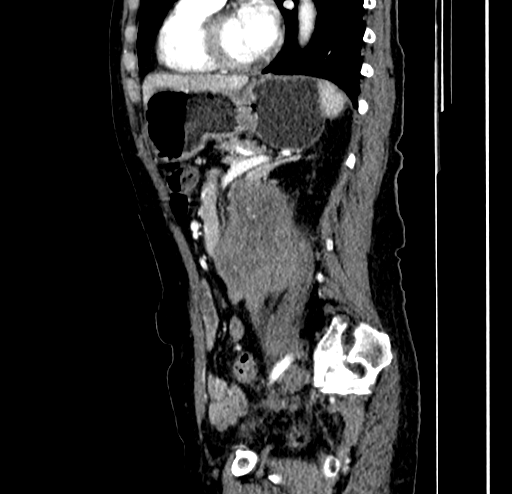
Sagittal reformat of a contrast-enhanced CT, soft-tissue window (W 300, L 70).
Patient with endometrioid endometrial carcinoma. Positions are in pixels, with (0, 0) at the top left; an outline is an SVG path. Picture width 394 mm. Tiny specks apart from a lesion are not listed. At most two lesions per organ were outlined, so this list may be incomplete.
[{"finding": "lesion in the retroperitoneum", "details": "34 × 5 mm", "outline": "M244 179L276 183L260 185H237L232 183Z"}, {"finding": "mass in the retroperitoneum", "details": "92 × 68 mm, about 55 HU", "outline": "M273 185L279 187L280 192L284 194L290 204V227L293 230V235L308 241L294 243L310 254L292 267L280 269L271 283L281 290L271 292L274 294H268L263 299L247 301L243 295L227 294V284L215 266L214 246L231 226L229 224L234 222L230 207L235 192L242 186Z"}, {"finding": "edge of the pelvic mass", "details": "19 mm in long axis", "outline": "M269 398L281 399L283 402L279 406H267L259 401Z"}]